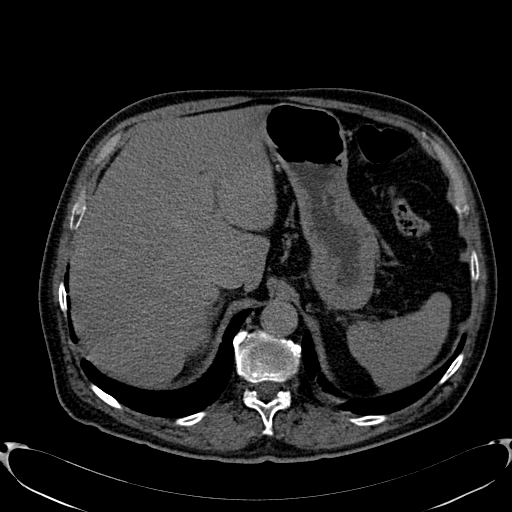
Contrast-enhanced CT (delayed phase), axial slice, soft-tissue window, mean of 3 thin slices.
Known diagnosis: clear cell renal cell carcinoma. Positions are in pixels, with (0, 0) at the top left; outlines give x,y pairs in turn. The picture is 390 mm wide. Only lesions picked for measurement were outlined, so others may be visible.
The outer part of the tumor in the right kidney is seen (24 mm in long axis); outline (205,324,209,328,210,332,208,344,202,353,195,354,189,348,189,335,195,325).